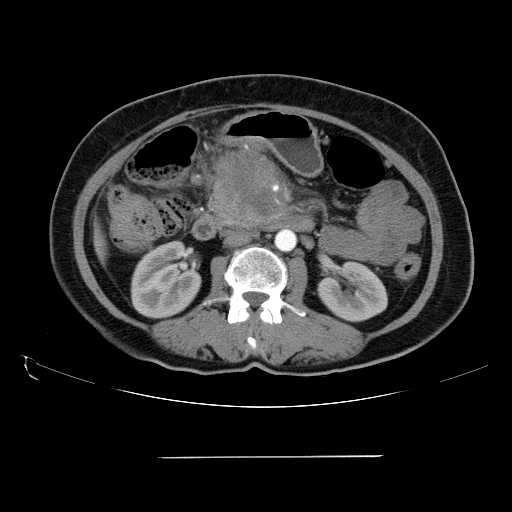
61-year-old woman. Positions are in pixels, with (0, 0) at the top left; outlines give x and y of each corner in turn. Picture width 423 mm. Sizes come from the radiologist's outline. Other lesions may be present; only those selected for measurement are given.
A mass in the head of the pancreas is seen (71 × 65 mm, mean 55 HU); <outline>237 150 250 150 274 167 288 190 288 204 282 214 256 226 234 227 217 222 212 214 211 203 215 182 214 165 220 155</outline>.
Pathology of the mass in the head of the pancreas: ductal adenocarcinoma of the pancreas.
Contrast-enhanced CT, axial slice, soft-tissue window (W 350, L 50).